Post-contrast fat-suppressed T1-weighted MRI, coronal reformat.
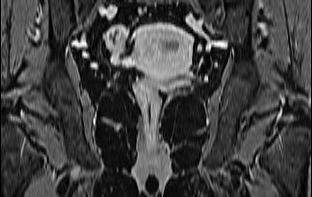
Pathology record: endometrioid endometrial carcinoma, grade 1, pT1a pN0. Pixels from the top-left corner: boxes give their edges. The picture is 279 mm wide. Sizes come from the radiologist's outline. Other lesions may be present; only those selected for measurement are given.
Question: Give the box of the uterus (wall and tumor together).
Answer: Box (left=132, top=20, right=194, bottom=82), 59 × 53 mm.